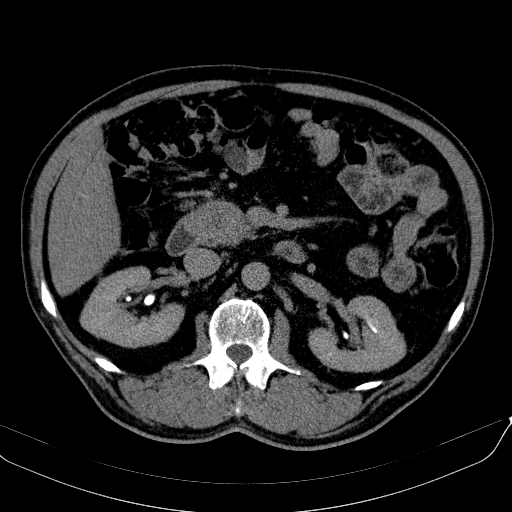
Picture 1: CT, axial slice, soft-tissue window (W 300, L 70).
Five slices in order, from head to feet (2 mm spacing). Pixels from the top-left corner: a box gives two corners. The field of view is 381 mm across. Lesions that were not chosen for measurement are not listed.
The picture shows a pancreatic head mass, 22 × 20 mm; box x1=202 y1=206 x2=229 y2=232.
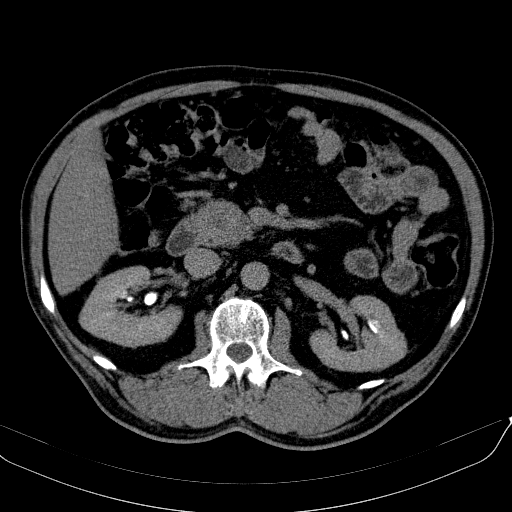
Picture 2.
Pancreatic head mass: 22 mm in long axis; box x1=204 y1=207 x2=229 y2=233.
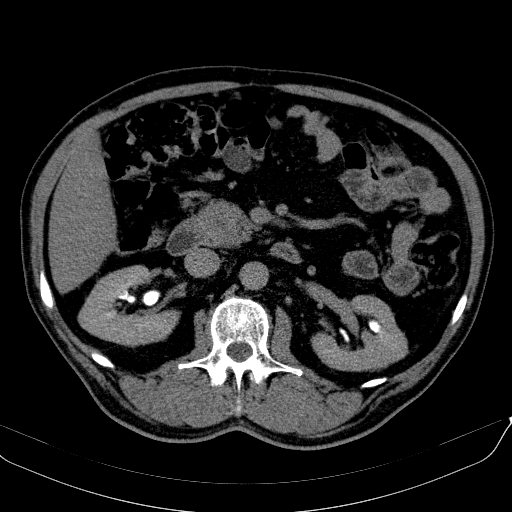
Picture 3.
The picture shows a pancreatic head mass, 21 × 17 mm; box x1=206 y1=208 x2=229 y2=233.
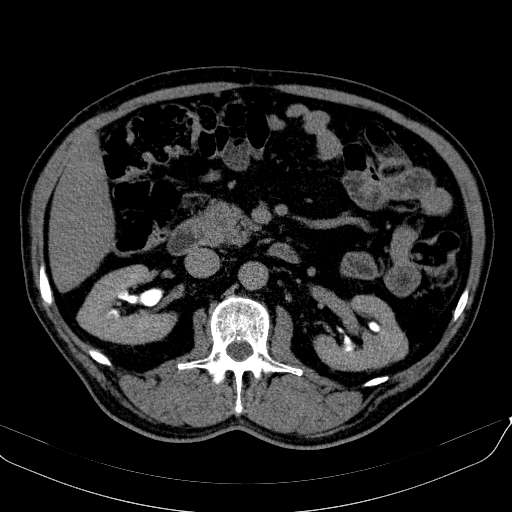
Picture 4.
The picture shows the outer part of the pancreatic head mass, 16 × 13 mm; box x1=209 y1=211 x2=226 y2=231.
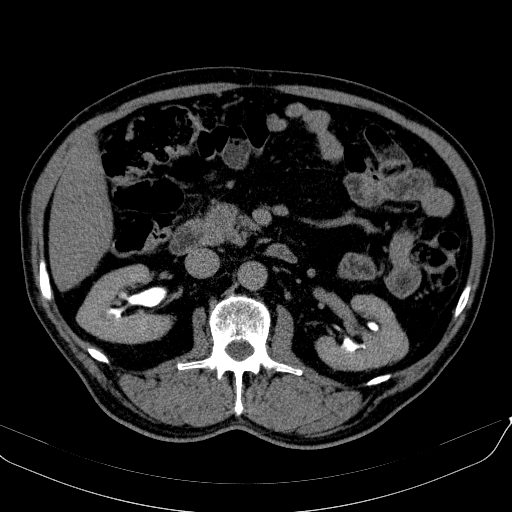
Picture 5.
The edge of the pancreatic head mass is seen (13 × 8 mm); box x1=211 y1=213 x2=223 y2=229.
The pancreatic head mass proved to be ductal adenocarcinoma of the pancreas.